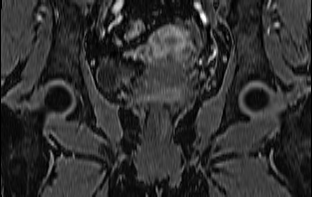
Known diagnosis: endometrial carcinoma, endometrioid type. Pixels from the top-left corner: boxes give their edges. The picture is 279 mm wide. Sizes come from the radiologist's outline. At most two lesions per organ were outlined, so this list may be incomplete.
FINDINGS: The picture shows the uterus (wall and tumor together), 63 × 49 mm; box (left=139, top=22, right=196, bottom=80).
Coronal reformat of a post-contrast fat-suppressed T1-weighted MRI.